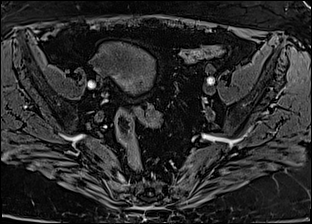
Picture 1: Axial slice of a post-contrast fat-suppressed T1-weighted MRI.
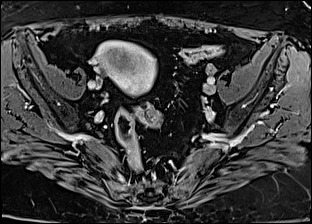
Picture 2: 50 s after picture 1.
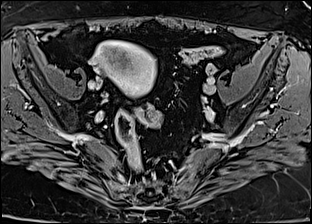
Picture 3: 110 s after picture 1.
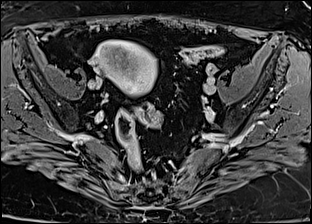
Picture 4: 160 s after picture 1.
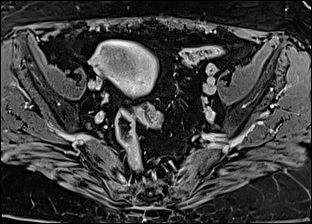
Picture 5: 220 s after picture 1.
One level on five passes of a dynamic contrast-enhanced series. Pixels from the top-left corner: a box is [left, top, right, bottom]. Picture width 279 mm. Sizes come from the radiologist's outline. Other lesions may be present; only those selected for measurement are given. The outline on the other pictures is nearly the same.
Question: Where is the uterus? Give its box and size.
Answer: Box [94, 40, 158, 98], 6.3 cm in long axis.
Signal of the uterus, relative to picture 1: 2.2× on picture 2, 2.2× on picture 3, 2.2× on picture 4 and 2.2× on picture 5.